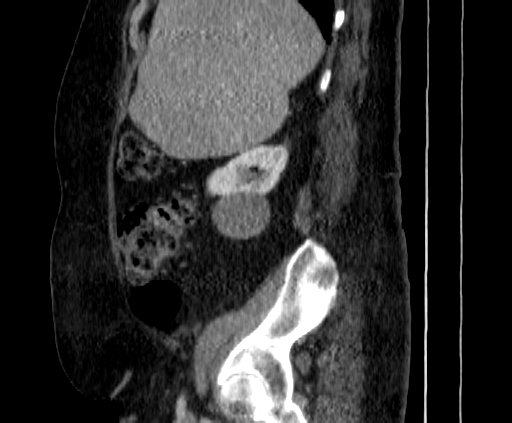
Sagittal reformat of a contrast-enhanced CT, soft-tissue window.
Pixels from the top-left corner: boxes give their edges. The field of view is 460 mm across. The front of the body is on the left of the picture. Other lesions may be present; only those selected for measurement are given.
Right renal mass: 54 × 46 mm; box (left=212, top=192, right=269, bottom=238).